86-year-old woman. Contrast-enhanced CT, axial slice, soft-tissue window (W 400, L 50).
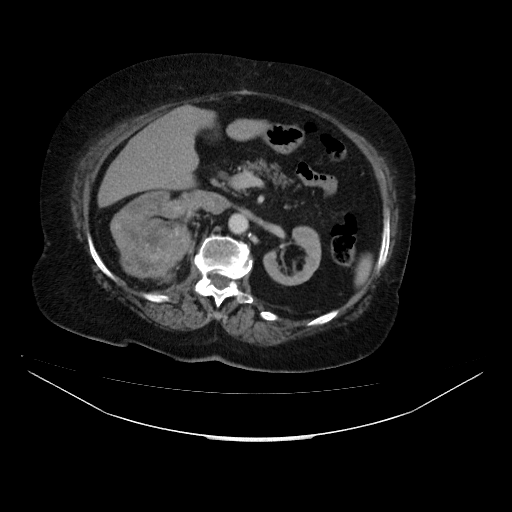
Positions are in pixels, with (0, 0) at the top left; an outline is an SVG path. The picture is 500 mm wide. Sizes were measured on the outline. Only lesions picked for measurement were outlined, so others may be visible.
FINDINGS:
1. Outlined region in the right kidney: 8.7 × 7.1 cm, mean 40 HU; outline M151 192H158L165 198L159 214L161 221L182 224L190 236L187 250L173 265L172 276L168 279L127 275L109 229L110 219L119 211Z.
2. Venous tumor thrombus: 5.2 cm in long axis, mean 50 HU; outline M200 190L217 195L221 200L216 212H210L198 205L188 217L183 214L177 217L169 211V201L179 198L183 192Z.
IMPRESSION: Pathology of the tumor in the right kidney: clear cell RCC.